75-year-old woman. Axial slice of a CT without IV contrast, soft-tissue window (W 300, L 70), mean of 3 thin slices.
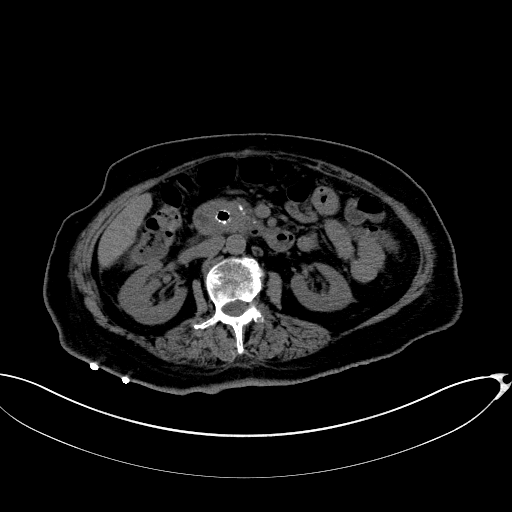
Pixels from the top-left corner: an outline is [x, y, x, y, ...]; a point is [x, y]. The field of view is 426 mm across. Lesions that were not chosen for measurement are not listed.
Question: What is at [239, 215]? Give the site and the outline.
Answer: Tumor in the pancreas, 22 mm in long axis, about 45 HU; outline [235, 204, 242, 205, 247, 212, 251, 214, 252, 220, 245, 225, 234, 224, 229, 212, 230, 206].